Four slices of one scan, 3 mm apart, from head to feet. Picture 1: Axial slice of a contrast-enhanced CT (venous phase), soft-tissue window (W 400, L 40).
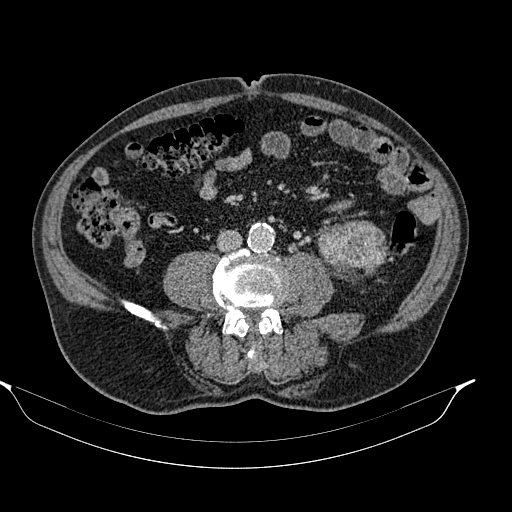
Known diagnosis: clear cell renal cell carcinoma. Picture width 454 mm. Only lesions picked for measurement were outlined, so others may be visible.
The picture shows a mass in the left kidney, 61 × 45 mm, mean 70 HU.
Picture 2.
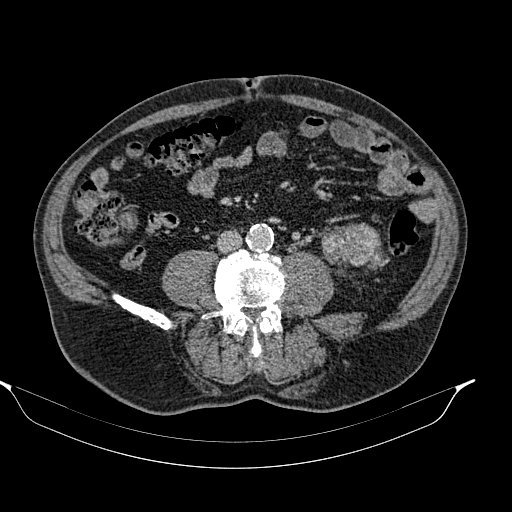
The edge of the mass in the left kidney is seen (56 × 37 mm).
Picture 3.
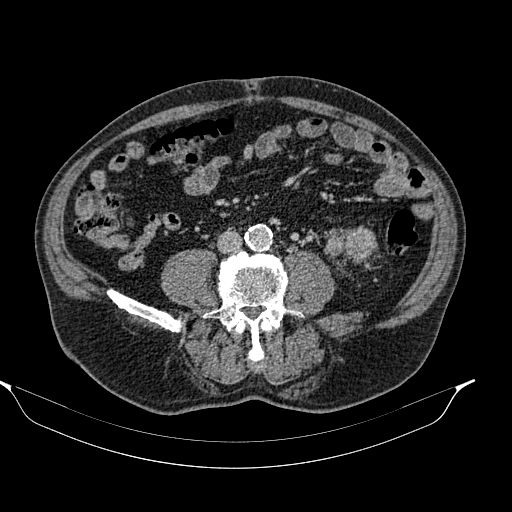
Edge of the mass in the left kidney: 46 × 30 mm.
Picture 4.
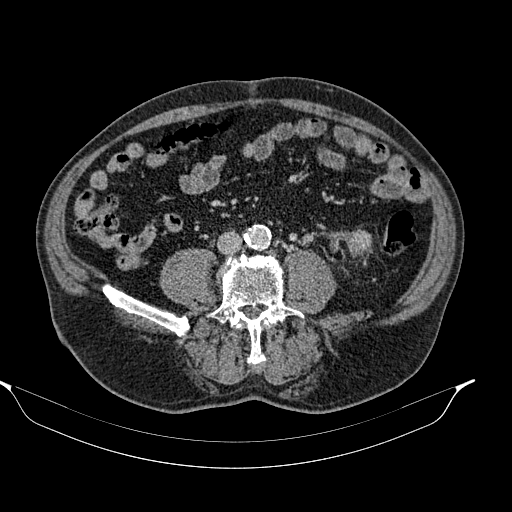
The outer part of the mass in the left kidney is seen (40 × 23 mm).